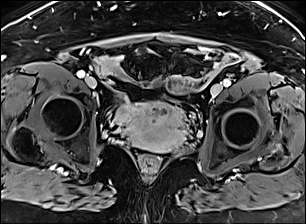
TECHNIQUE: Post-contrast fat-suppressed T1-weighted MRI, axial slice.
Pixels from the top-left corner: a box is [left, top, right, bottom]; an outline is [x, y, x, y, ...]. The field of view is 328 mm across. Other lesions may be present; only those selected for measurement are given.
FINDINGS:
1. The picture shows the outer part of the right ovarian lesion, 24 × 12 mm; outline [117, 92, 123, 93, 127, 99, 128, 108, 124, 113, 120, 113, 120, 103, 116, 100, 115, 95].
2. The outer part of the lesion in the left ovary is seen (10 × 8 mm); box [154, 80, 161, 86].
3. The picture shows the outer part of the uterine tumor, 29 × 26 mm; outline [157, 103, 162, 103, 168, 107, 169, 110, 169, 117, 164, 126, 160, 128, 154, 128, 148, 124, 147, 111, 151, 105].